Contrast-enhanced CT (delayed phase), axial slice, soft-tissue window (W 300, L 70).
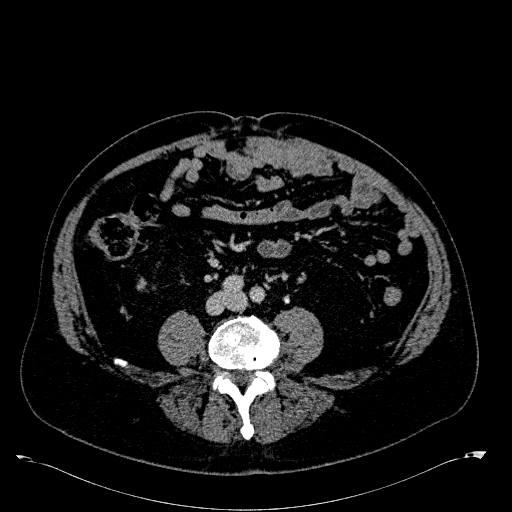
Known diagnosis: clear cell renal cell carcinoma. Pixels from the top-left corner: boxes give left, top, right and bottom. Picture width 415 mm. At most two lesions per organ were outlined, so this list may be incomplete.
Selected for measurement: The edge of the mass in the right kidney is seen (1.1 cm in long axis); <box>136 277 146 290</box>.